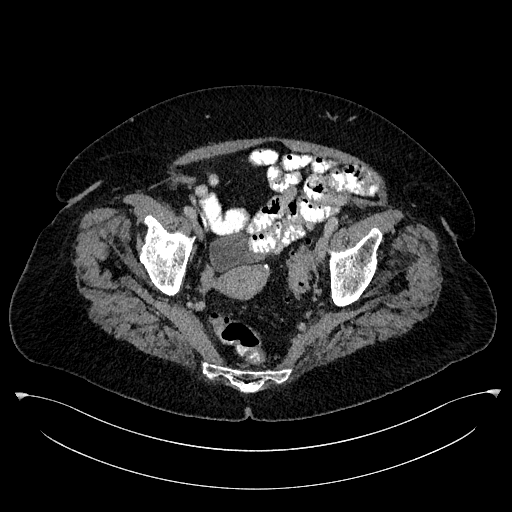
TECHNIQUE: Venous-phase CT, axial slice, soft-tissue window (W 350, L 50).
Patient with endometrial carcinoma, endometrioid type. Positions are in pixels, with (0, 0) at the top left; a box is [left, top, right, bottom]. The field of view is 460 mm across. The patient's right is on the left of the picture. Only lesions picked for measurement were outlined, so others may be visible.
FINDINGS: Uterine tumor: 1.6 × 0.7 cm, averaging 50 HU; box [234, 276, 251, 285].